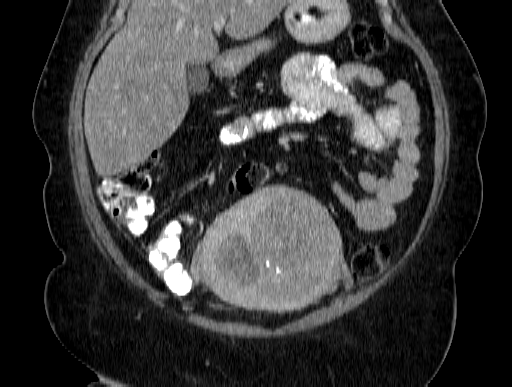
Coronal reformat of a contrast-enhanced CT, soft-tissue window (W 350, L 50).
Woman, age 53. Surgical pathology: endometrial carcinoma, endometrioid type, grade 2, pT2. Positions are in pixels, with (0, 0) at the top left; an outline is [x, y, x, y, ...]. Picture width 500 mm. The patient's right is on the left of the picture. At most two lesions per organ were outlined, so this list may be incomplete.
- Uterus (wall and tumor together): 144 × 124 mm, about 70 HU; outline [272, 184, 295, 187, 319, 200, 336, 228, 343, 253, 339, 272, 336, 274, 336, 278, 329, 290, 318, 295, 308, 306, 284, 309, 280, 312, 247, 309, 223, 300, 209, 288, 198, 271, 199, 243, 217, 215, 249, 194]